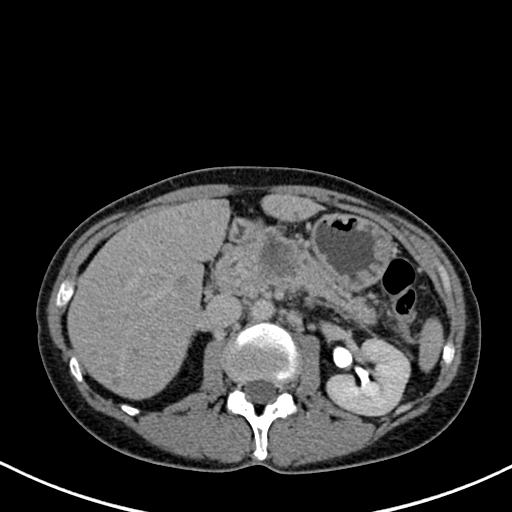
Picture 1: Axial slice of a contrast-enhanced CT, soft-tissue window (W 360, L 60).
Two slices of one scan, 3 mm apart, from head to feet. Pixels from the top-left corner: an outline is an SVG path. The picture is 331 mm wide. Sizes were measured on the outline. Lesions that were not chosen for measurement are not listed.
Selected for measurement: Pancreatic head mass: 34 mm in long axis, averaging 45 HU; outline M270 234H283L295 240L301 253V265L298 272L291 278L272 280L265 277L254 263V248L258 240Z.
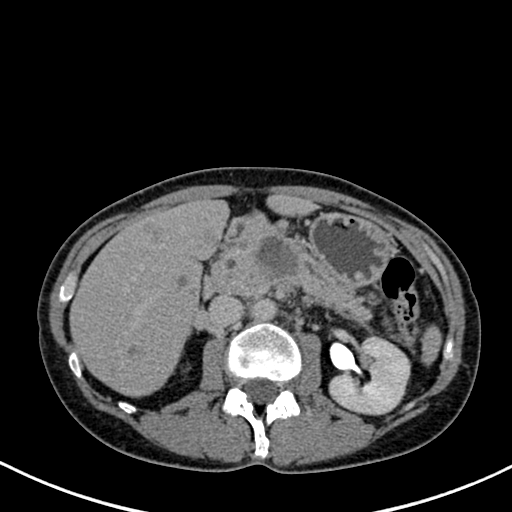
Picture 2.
A pancreatic head mass is seen (34 mm in long axis, averaging 40 HU); outline M283 234L297 242L302 252V263L298 273L283 280H267L260 276L254 263V249L256 242L264 236Z.
Tissue diagnosis of the pancreatic head mass: pancreatic ductal adenocarcinoma.